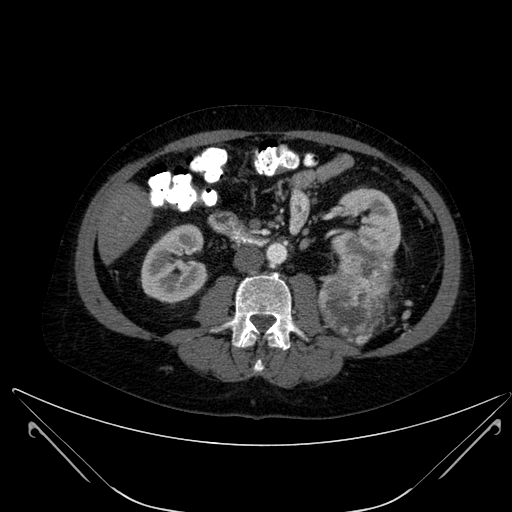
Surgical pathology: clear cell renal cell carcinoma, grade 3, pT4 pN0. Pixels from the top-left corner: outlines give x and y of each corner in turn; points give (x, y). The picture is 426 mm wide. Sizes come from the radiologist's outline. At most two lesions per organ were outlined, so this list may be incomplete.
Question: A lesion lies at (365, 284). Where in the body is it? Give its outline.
Answer: Tumor in the left kidney, 78 mm in long axis, averaging 85 HU; <outline>353 250 371 250 388 255 392 261 392 275 384 314 378 325 370 332 359 335 344 335 334 331 323 318 318 303 325 280 336 270 345 253</outline>.
Axial slice of a contrast-enhanced CT, soft-tissue window (W 450, L 110), mean of 3 thin slices.